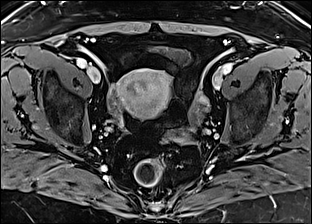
Axial slice of a fat-suppressed T1-weighted MRI.
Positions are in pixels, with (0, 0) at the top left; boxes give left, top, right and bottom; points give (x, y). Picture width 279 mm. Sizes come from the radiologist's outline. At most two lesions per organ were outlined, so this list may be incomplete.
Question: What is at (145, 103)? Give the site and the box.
Answer: Tumor-bearing uterus, 51 × 45 mm; <box>116 68 172 118</box>.
Pathology of the tumor in the uterus: endometrioid adenocarcinoma of the endometrium.